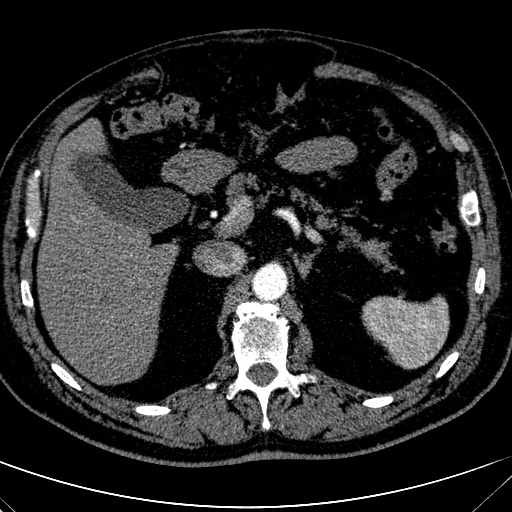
Axial slice of an arterial-phase CT, soft-tissue window (W 300, L 70).
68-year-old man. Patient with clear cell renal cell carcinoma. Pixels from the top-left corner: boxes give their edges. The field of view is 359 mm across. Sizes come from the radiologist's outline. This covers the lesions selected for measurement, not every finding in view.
A left adrenal lesion is seen (9 × 6 mm); box (left=299, top=261, right=311, bottom=269).